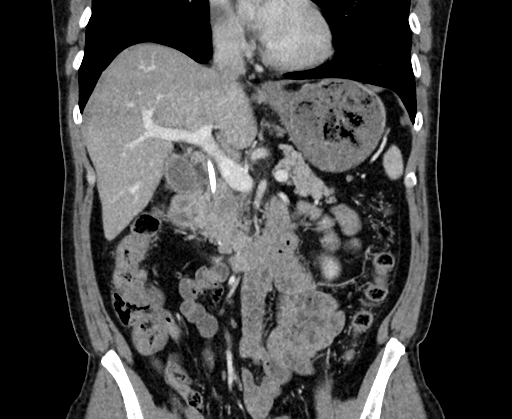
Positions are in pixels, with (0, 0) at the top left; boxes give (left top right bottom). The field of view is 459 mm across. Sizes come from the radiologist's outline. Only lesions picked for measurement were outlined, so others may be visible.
FINDINGS: Pancreatic head mass: 2.8 × 2.3 cm; box (217 192 244 215).
IMPRESSION: The pancreatic head mass proved to be pancreatic ductal adenocarcinoma.
Coronal reformat of a contrast-enhanced CT, soft-tissue window.